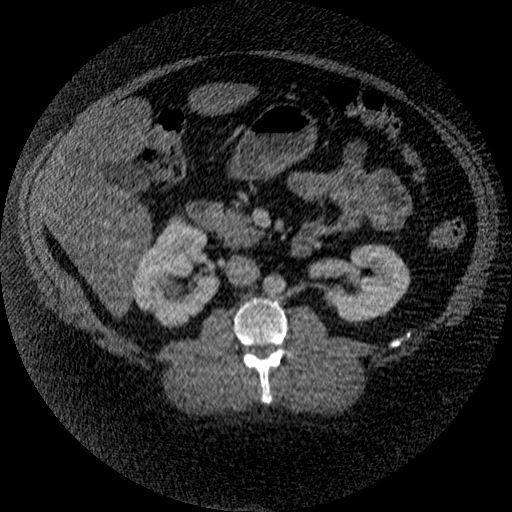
Picture 1: Contrast-enhanced CT, axial slice, soft-tissue window (W 450, L 110).
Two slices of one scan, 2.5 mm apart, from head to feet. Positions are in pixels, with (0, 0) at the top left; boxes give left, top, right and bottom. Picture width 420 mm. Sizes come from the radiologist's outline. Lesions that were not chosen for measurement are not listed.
- Edge of the right renal lesion: 1.4 cm in long axis; <box>169 215 185 228</box>
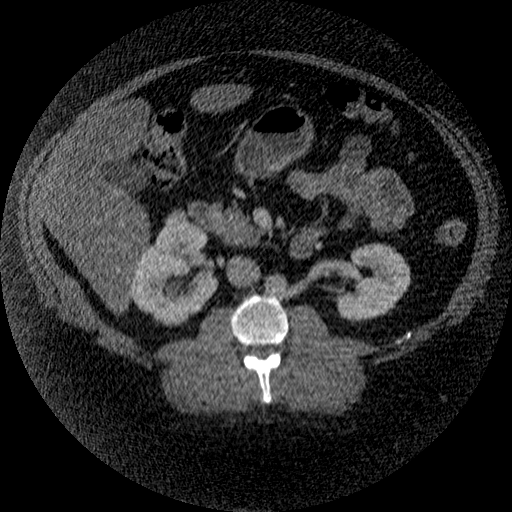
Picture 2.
- Right renal lesion: 2.0 cm in long axis; <box>166 210 187 232</box>